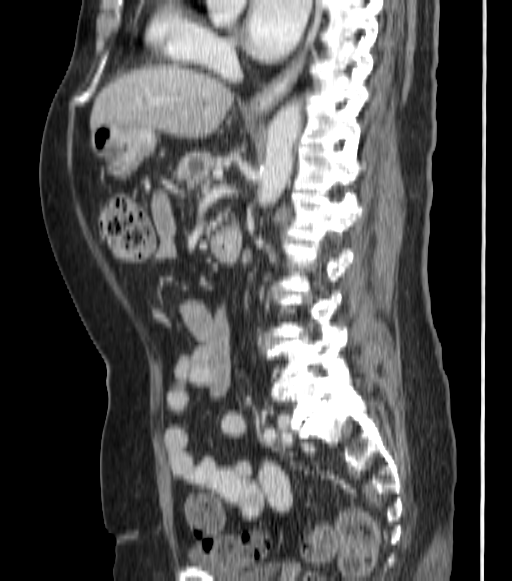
Sagittal reformat of a contrast-enhanced CT, soft-tissue window.
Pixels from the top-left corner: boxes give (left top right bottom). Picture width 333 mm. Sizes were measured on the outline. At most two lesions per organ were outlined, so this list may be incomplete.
[{"finding": "outlined region along the pancreatic duct", "details": "18 × 15 mm", "box": "(186 157 206 179)"}]